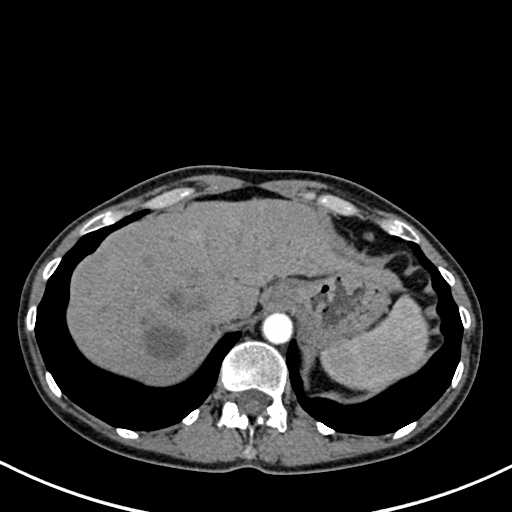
Picture 1: Axial slice of a contrast-enhanced CT, soft-tissue window (W 350, L 50).
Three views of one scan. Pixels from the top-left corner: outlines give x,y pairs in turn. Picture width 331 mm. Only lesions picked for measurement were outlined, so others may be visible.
[{"finding": "mass in the liver (no. 1)", "details": "4.0 × 3.2 cm", "outline": "(148,315,161,315,185,325,193,337,193,349,189,358,170,366,159,366,148,361,137,344,136,329,139,321)"}, {"finding": "mass in the liver (no. 2)", "details": "2.6 × 2.3 cm", "outline": "(182,281,188,281,195,283,200,287,204,296,204,302,202,308,192,315,177,315,173,314,166,303,166,293,172,285)"}]
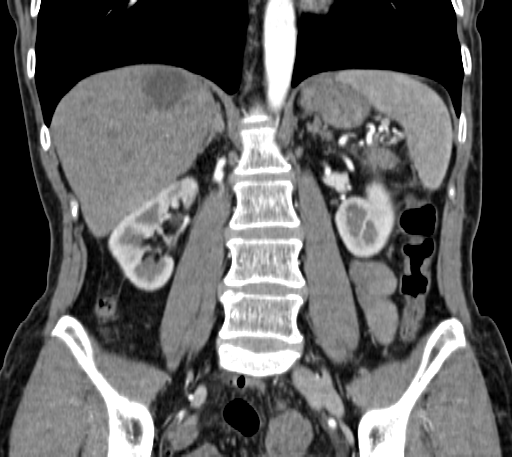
Picture 2: Coronal reformat of a contrast-enhanced CT, soft-tissue window (W 350, L 50).
[{"finding": "mass in the liver (no. 1)", "details": "3.9 × 3.0 cm", "outline": "(154,67,174,67,191,78,190,83,193,87,180,108,174,113,156,113,151,108,146,108,143,99,139,96,138,89,134,82,139,74,145,73)"}]
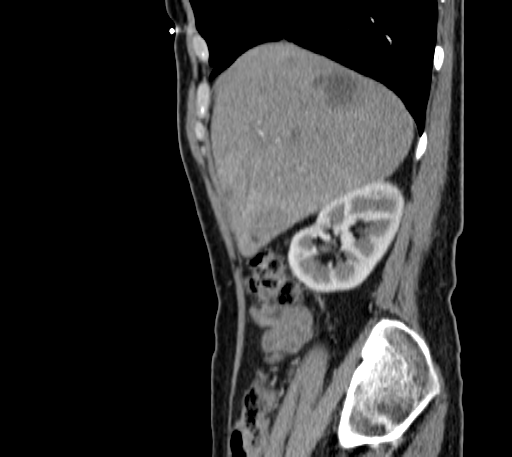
Picture 3: Sagittal reformat of a contrast-enhanced CT, soft-tissue window.
[{"finding": "outer part of the mass in the liver (no. 2)", "details": "2.2 × 1.3 cm", "outline": "(283,56,298,56,309,61,304,75,296,76,289,73,280,63,275,61)"}, {"finding": "mass in the liver (no. 1)", "details": "3.5 × 2.8 cm", "outline": "(330,67,338,67,361,77,364,87,356,108,336,110,324,103,319,90,311,85,311,82,325,73)"}]
Whole mass in the liver (no. 1): 4.2 × 3.0 cm across and 3.0 cm from top to bottom; volume about 19 mL.